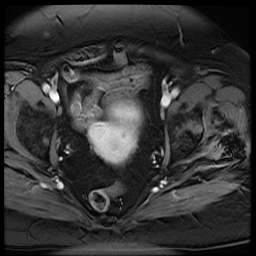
Picture 1: Axial slice of a post-contrast fat-suppressed T1-weighted MRI.
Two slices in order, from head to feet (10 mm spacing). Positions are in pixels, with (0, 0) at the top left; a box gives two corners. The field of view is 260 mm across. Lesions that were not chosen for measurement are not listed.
| Finding | Details | Position |
|---|---|---|
| Outlined region in the uterus | 22 × 20 mm | box x1=88 y1=122 x2=108 y2=140 |
| Endometrial mass | 20 × 15 mm | box x1=107 y1=135 x2=122 y2=152 |
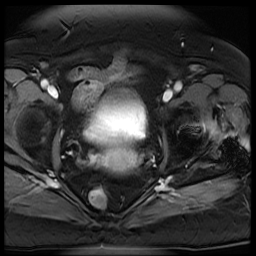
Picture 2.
- Outlined region in the uterus: 22 mm in long axis; box x1=84 y1=123 x2=105 y2=140
Tissue diagnosis of the endometrial mass: endometrial carcinoma, endometrioid type.